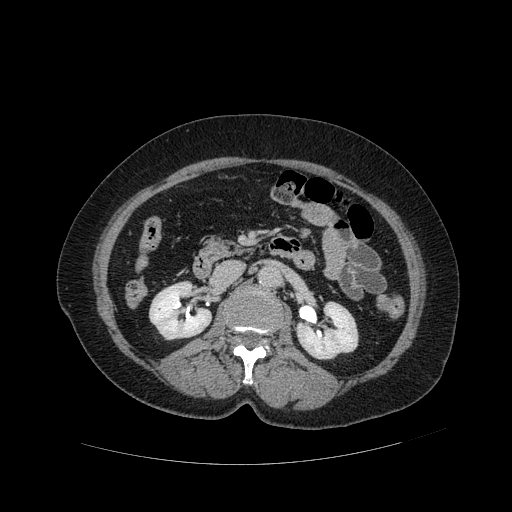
Picture 1: Delayed-phase CT, axial slice, soft-tissue window (W 400, L 50).
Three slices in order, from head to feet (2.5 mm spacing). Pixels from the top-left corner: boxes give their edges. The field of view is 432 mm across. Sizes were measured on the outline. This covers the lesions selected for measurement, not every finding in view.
The outer part of the right renal lesion is seen (1.1 × 1.0 cm); box (left=162, top=327, right=174, bottom=338).
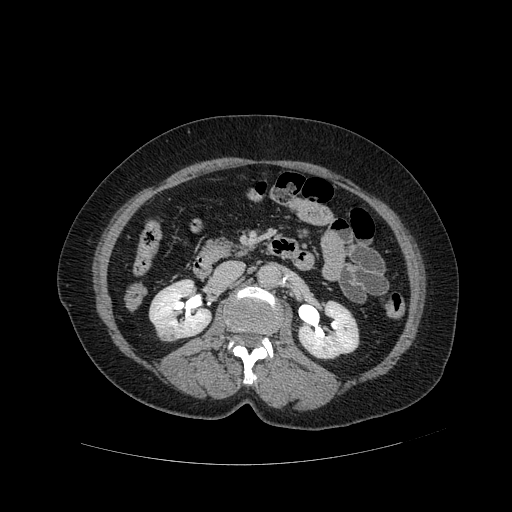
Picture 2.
Right renal lesion: 1.8 × 1.5 cm, about 115 HU; box (left=157, top=324, right=176, bottom=340).
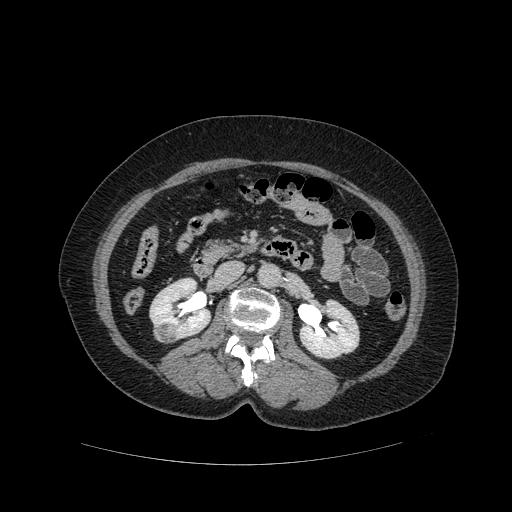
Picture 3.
The picture shows a right renal lesion, 2.2 × 2.0 cm, averaging 90 HU; box (left=154, top=321, right=178, bottom=342).